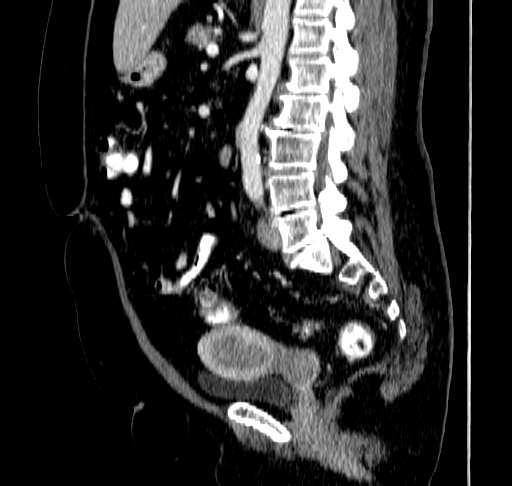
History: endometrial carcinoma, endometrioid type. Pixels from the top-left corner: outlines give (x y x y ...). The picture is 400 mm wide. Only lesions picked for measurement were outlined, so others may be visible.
- Region outlined for the mass in the uterus: outline (222 333 243 333 258 339 266 347 273 349 276 353 275 358 279 357 283 352 312 352 317 360 316 376 305 389 299 389 284 374 278 372 284 366 280 363 268 363 253 370 223 370 207 357 209 340 216 339)
Contrast-enhanced CT, sagittal reformat, soft-tissue window (W 300, L 70).